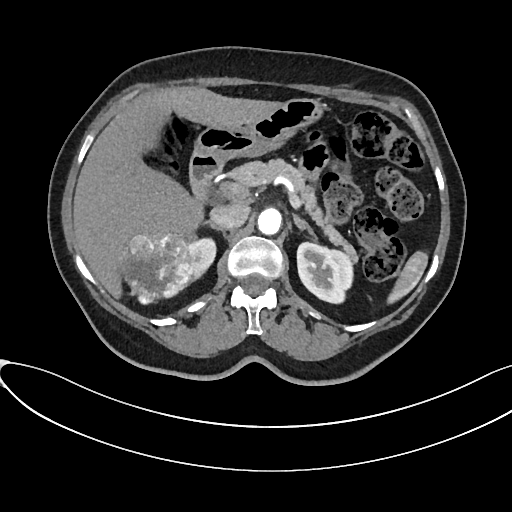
Contrast-enhanced CT (arterial phase), axial slice, soft-tissue window (W 400, L 40).
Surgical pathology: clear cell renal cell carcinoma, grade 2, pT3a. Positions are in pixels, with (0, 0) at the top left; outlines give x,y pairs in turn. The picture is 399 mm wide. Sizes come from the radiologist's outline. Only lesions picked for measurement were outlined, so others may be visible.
[{"finding": "right renal mass", "details": "61 × 58 mm, averaging 70 HU", "outline": "(154,227,170,228,182,235,188,243,192,262,191,280,179,293,159,299,143,298,130,288,120,272,120,249,127,238,138,231)"}]